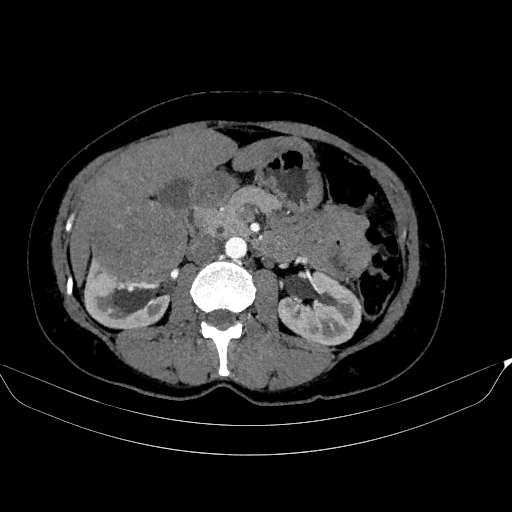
Axial slice of an arterial-phase CT, soft-tissue window (W 300, L 70).
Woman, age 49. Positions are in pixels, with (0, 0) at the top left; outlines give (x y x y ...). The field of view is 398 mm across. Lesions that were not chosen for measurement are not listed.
- Tumor in the right kidney: 7.5 × 6.9 cm; outline (131 199 148 199 168 207 180 216 185 229 186 243 179 264 163 281 149 286 128 285 108 276 97 263 91 246 92 229 98 217 114 205)
Pathology of the tumor in the right kidney: clear cell renal cell carcinoma.